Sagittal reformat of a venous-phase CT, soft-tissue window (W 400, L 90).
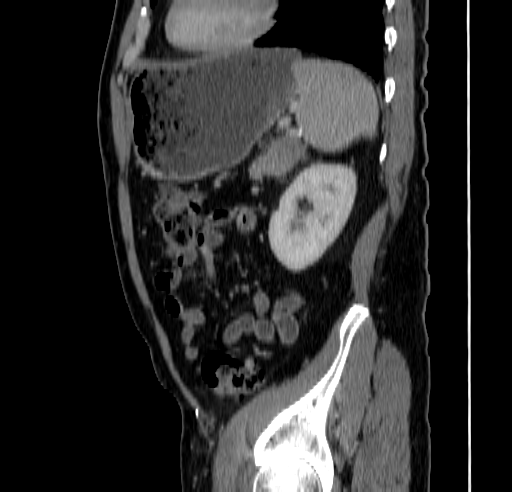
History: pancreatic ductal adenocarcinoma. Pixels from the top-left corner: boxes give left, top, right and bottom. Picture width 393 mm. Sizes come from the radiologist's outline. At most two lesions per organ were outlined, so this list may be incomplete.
- Tumor in the tail of the pancreas: 4.8 cm in long axis, about 70 HU; <box>249 137 305 175</box>